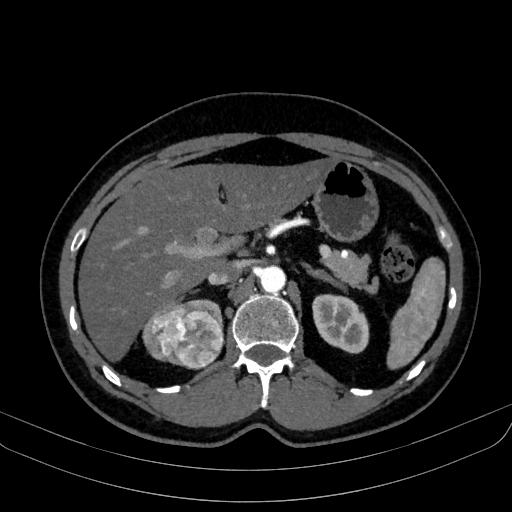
Arterial-phase CT, axial slice, soft-tissue window (W 400, L 90).
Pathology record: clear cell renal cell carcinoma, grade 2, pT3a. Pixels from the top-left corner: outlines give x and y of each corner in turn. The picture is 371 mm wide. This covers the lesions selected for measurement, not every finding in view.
Lesions selected for measurement: Outer part of the mass in the right kidney (no. 1): 16 × 6 mm; <outline>181 308 185 310 184 313 170 319 166 319 166 314 174 309</outline>. Mass in the right kidney (no. 2): 44 × 42 mm, about 135 HU; <outline>193 310 201 310 215 316 221 324 223 334 218 354 212 362 198 368 191 368 182 364 163 333 168 322</outline>.